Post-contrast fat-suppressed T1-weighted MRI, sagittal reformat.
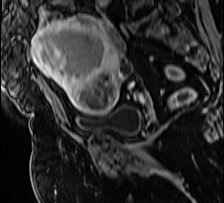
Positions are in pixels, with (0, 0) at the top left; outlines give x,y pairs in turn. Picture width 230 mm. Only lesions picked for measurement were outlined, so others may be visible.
FINDINGS:
1. Uterus (wall and tumor together) (part 1 of 2): 11.4 × 8.2 cm; outline (76,14,89,14,104,23,115,47,127,59,132,70,122,82,117,100,108,114,93,116,77,110,65,91,44,75,35,63,31,39,48,21,67,20).
2. The uterus (wall and tumor together) (part 2 of 2) is seen (2.1 × 0.8 cm); outline (146,92,150,96,149,99,152,103,154,110,148,110,144,104).
IMPRESSION: Tissue diagnosis of the tumor in the uterus: endometrioid adenocarcinoma of the endometrium.